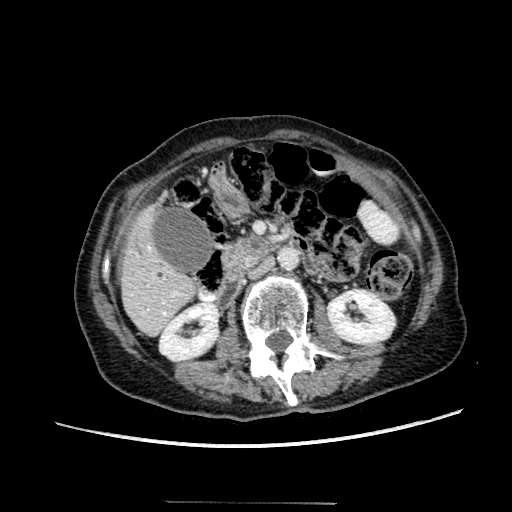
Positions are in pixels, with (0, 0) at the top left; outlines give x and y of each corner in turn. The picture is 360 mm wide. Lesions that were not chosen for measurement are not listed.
FINDINGS: Tumor in the pancreas: 1.9 × 1.4 cm; <outline>251 236 263 237 268 242 268 250 267 253 262 255 252 255 244 250 243 246 244 240</outline>.
IMPRESSION: Tissue diagnosis of the tumor in the pancreas: pancreatic ductal adenocarcinoma.
Axial slice of a venous-phase CT, soft-tissue window.